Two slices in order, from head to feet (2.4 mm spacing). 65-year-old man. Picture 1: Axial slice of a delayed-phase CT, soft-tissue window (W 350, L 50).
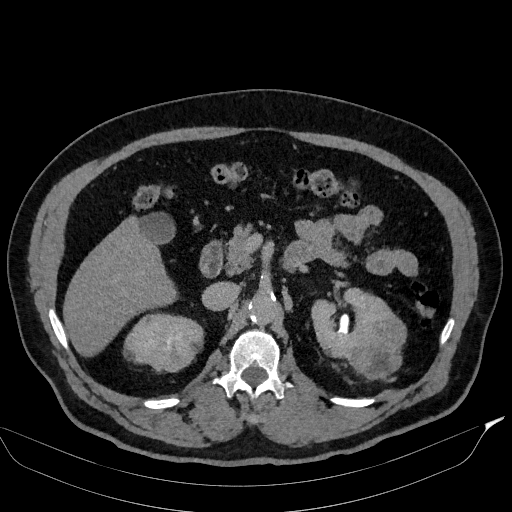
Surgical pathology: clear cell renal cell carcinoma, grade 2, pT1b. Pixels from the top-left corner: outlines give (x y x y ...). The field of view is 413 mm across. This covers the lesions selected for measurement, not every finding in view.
FINDINGS: Mass in the left kidney: 6.5 × 4.7 cm, about 50 HU; outline (373 299 385 303 401 321 406 333 400 351 401 361 399 368 389 375 376 379 358 373 347 355 347 343 356 324 356 312 361 305).
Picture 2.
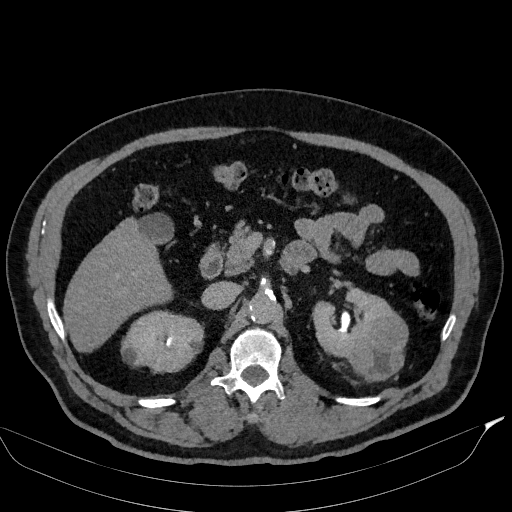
FINDINGS: A mass in the left kidney is seen (6.9 × 5.2 cm, mean 45 HU); outline (369 296 384 299 402 319 408 333 401 367 380 380 367 379 359 375 349 362 345 347 348 333 355 323 356 305).